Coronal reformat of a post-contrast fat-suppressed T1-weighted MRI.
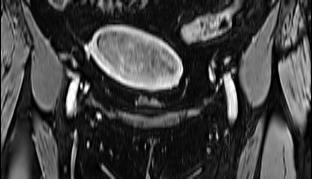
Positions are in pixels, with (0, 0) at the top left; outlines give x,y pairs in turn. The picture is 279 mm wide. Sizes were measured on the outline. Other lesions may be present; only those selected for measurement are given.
- Tumor-bearing uterus: 87 × 51 mm; outline (107,25,129,25,155,36,171,47,180,60,182,70,177,84,160,91,149,91,122,84,107,75,94,60,91,51,93,35)
The tumor in the uterus proved to be endometrial carcinoma, endometrioid type.